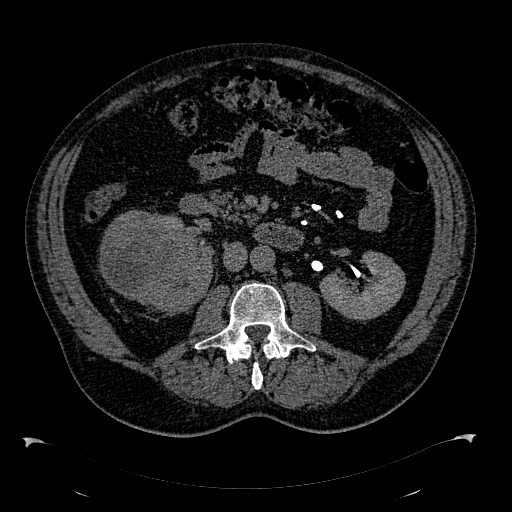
Picture 1: Axial slice of a contrast-enhanced CT (delayed phase), soft-tissue window.
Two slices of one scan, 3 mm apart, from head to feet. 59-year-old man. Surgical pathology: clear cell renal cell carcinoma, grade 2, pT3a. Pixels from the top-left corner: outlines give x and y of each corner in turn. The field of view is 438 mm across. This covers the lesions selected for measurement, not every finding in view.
The picture shows a mass in the right kidney, 102 mm in long axis; <outline>140 210 172 216 183 223 207 251 212 265 212 281 197 302 181 310 165 311 143 305 109 289 99 268 98 250 103 233 117 216</outline>.
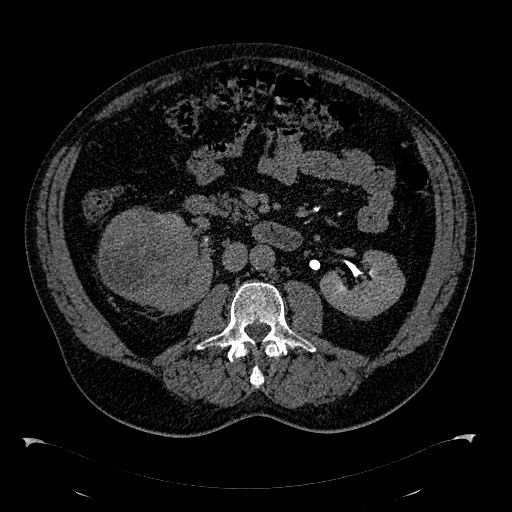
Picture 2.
A mass in the right kidney is seen (103 × 87 mm); <outline>133 206 140 206 159 214 175 213 183 218 195 246 209 257 212 266 209 286 199 301 185 309 169 311 137 303 108 290 99 272 98 256 104 233 117 213</outline>.